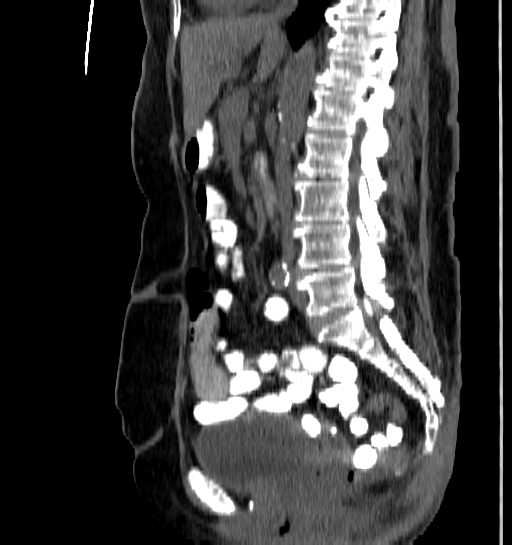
Sagittal reformat of a CT, soft-tissue window (W 450, L 110).
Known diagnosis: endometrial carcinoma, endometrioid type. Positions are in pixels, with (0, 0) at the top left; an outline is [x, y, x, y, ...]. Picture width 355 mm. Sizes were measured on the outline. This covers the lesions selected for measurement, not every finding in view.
The picture shows the uterus with the tumor inside it, 49 mm in long axis, averaging 65 HU; outline [328, 420, 348, 438, 350, 456, 342, 464, 341, 470, 328, 478, 313, 483, 296, 483, 295, 481, 304, 473, 309, 455, 315, 448, 323, 421].